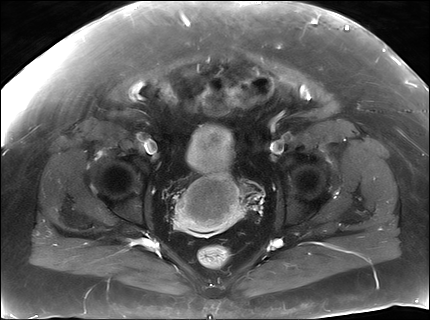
Picture 1: Post-contrast fat-suppressed T1-weighted MRI, axial slice.
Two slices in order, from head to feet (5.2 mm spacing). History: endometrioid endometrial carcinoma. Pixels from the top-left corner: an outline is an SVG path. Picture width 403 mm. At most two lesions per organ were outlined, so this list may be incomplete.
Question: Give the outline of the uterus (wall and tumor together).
Answer: Outline M215 123L231 131L235 141L236 155L229 174L239 194L238 215L227 229L199 237L177 225L174 209L185 187L202 176L189 166L186 160L192 136L200 125Z, 109 × 60 mm.
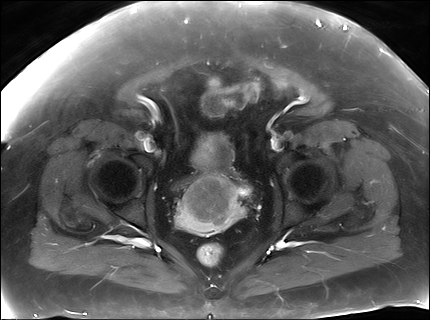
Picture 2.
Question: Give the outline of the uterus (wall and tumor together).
Answer: Outline M212 131L227 136L234 147L239 180L236 201L239 211L235 223L225 230L202 235L177 227L174 214L178 201L199 173L191 162L193 142L199 134Z, 99 × 58 mm.